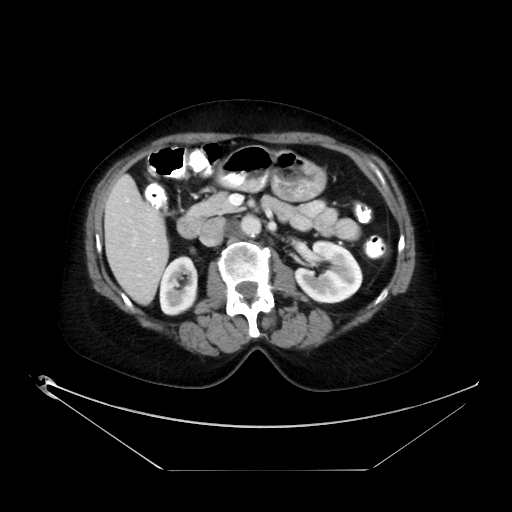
Contrast-enhanced CT, axial slice, soft-tissue window (W 350, L 50).
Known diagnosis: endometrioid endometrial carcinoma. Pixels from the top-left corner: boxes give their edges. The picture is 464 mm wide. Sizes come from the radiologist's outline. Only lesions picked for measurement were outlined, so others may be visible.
Measured lesion: A retroperitoneal lymph node is seen (1.8 cm in short axis, about 25 HU); box (left=223, top=217, right=245, bottom=238).